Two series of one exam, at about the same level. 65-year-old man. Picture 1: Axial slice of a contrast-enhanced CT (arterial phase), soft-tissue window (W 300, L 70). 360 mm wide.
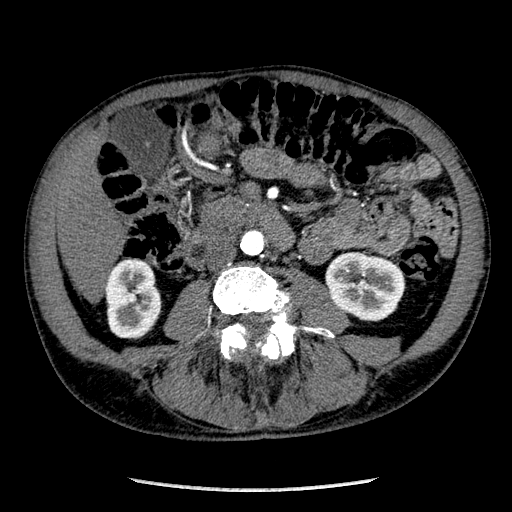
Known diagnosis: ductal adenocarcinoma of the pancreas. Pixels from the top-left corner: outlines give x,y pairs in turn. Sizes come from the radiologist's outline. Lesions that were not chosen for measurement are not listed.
FINDINGS: Pancreatic head mass: 41 × 28 mm, averaging 55 HU; outline (235,198,259,214,259,220,250,228,230,236,223,229,204,222,202,210,218,199).
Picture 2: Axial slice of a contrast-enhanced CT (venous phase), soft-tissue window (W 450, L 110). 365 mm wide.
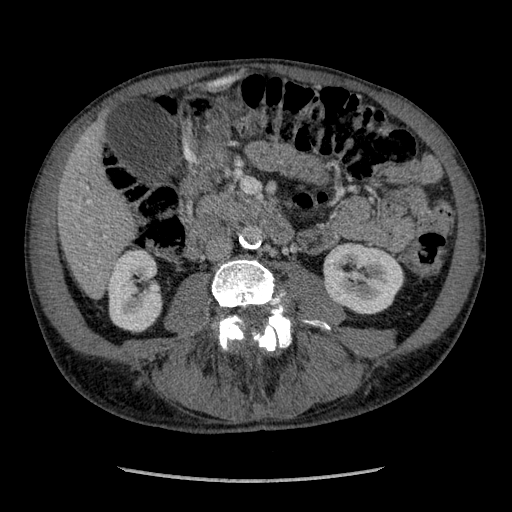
FINDINGS: A pancreatic head mass is seen (44 × 27 mm, averaging 90 HU); outline (234,191,254,211,256,219,252,223,228,229,215,216,198,211,196,205,209,192).
Mean attenuation of the pancreatic head mass: 55 HU on picture 1 (arterial phase) and 90 HU on picture 2 (venous phase).